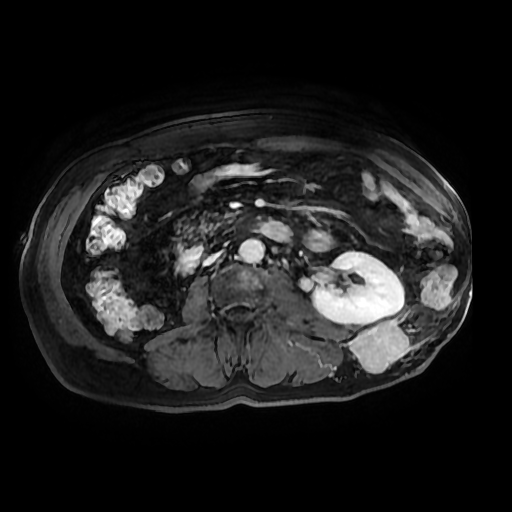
Picture 1: Post-contrast fat-suppressed T1-weighted MRI, axial slice.
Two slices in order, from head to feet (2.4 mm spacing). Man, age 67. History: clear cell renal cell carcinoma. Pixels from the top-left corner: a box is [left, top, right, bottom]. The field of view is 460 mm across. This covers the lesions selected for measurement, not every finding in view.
FINDINGS: Mass in the posterior abdominal wall: 5.5 cm in long axis; box [348, 321, 408, 373].
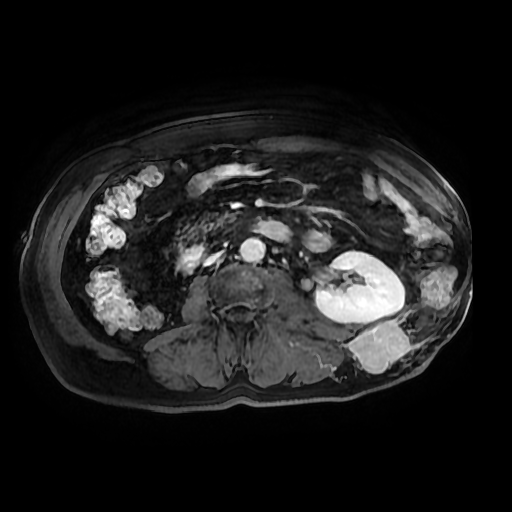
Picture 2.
FINDINGS: Mass in the posterior abdominal wall: 5.5 × 4.2 cm; box [348, 321, 409, 373].